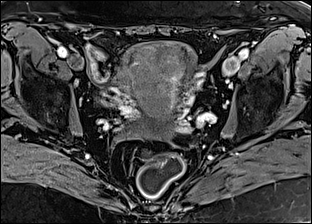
Picture 1: Post-contrast fat-suppressed T1-weighted MRI, axial slice.
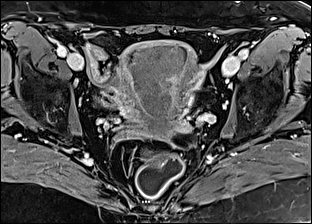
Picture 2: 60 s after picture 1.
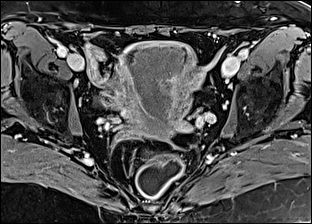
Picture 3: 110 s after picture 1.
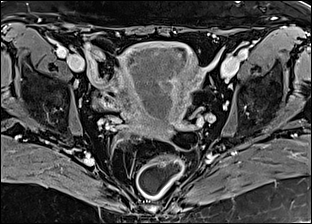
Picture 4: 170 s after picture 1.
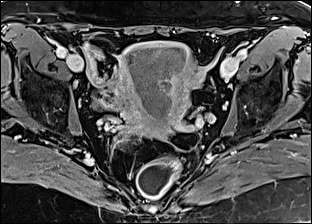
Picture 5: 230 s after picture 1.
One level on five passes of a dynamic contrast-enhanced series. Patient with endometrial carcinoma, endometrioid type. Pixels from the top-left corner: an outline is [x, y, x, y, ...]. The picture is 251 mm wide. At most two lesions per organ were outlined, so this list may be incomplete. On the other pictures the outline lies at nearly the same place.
The picture shows the uterus (wall and tumor together), 78 mm in long axis; outline [172, 41, 187, 46, 193, 61, 186, 92, 166, 134, 156, 135, 146, 130, 122, 92, 117, 63, 120, 53, 131, 45].